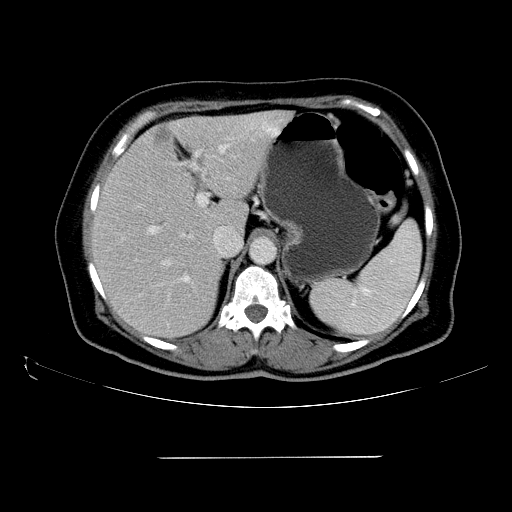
Picture 1: Axial slice of a contrast-enhanced CT, soft-tissue window (W 300, L 70), mean of 3 thin slices.
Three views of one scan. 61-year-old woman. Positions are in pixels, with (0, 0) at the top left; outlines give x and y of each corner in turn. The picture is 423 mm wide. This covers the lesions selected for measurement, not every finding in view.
FINDINGS: Hepatic lesion: 19 × 14 mm, about 75 HU; <outline>166 124 171 128 171 137 164 144 156 144 153 138 154 132 158 125</outline>.
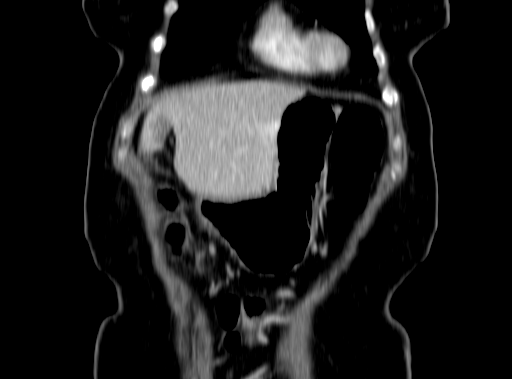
Picture 2: Contrast-enhanced CT, coronal reformat, soft-tissue window (W 300, L 70).
FINDINGS: A hepatic lesion is seen (26 × 16 mm, mean 80 HU); <outline>160 111 166 111 170 117 172 123 162 141 159 140 154 130 156 112</outline>.
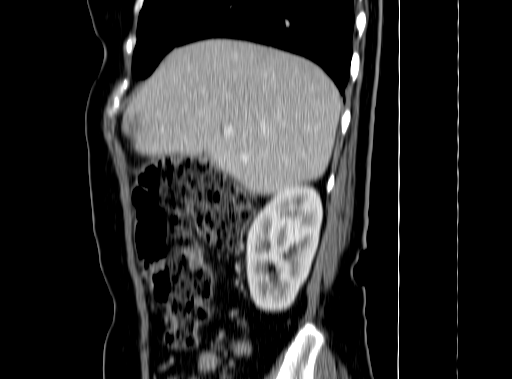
Picture 3: Sagittal reformat of a contrast-enhanced CT, soft-tissue window (W 300, L 70).
FINDINGS: A hepatic lesion is seen (27 mm in long axis, averaging 75 HU); <outline>130 111 142 111 144 111 145 116 144 129 139 135 136 141 132 141 127 137 124 131 124 118 128 112</outline>.
Over the whole scan the hepatic lesion measures 19 × 14 mm across and 26 mm from top to bottom, about 3.5 mL.